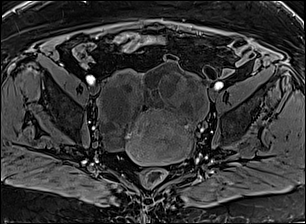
Picture 1: Post-contrast fat-suppressed T1-weighted MRI, axial slice.
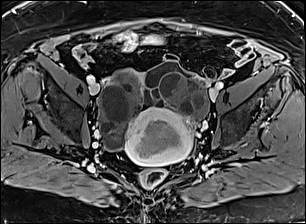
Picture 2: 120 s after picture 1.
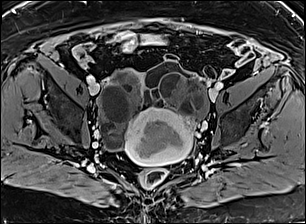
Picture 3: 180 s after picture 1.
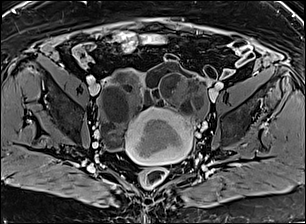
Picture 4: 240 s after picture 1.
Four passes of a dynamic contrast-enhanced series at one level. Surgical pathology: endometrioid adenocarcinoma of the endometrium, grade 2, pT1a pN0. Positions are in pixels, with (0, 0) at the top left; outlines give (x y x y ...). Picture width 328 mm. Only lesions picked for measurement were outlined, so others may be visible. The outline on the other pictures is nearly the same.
[{"finding": "mass in the right ovary", "details": "93 × 46 mm", "outline": "(133 68 140 82 141 104 127 125 122 148 109 151 103 145 99 128 97 99 105 79 117 70)"}, {"finding": "tumor in the uterus", "details": "60 mm in long axis", "outline": "(152 114 161 115 172 122 186 142 186 148 180 153 164 153 146 161 137 159 131 147 140 123)"}, {"finding": "lesion in the left ovary", "details": "80 × 56 mm", "outline": "(166 61 175 61 207 83 208 110 204 119 183 116 164 105 162 100 155 105 145 104 144 81 148 69)"}]
Signal of the mass in the right ovary, relative to picture 1: 1.2× on picture 2, 1.2× on picture 3 and 1.2× on picture 4.